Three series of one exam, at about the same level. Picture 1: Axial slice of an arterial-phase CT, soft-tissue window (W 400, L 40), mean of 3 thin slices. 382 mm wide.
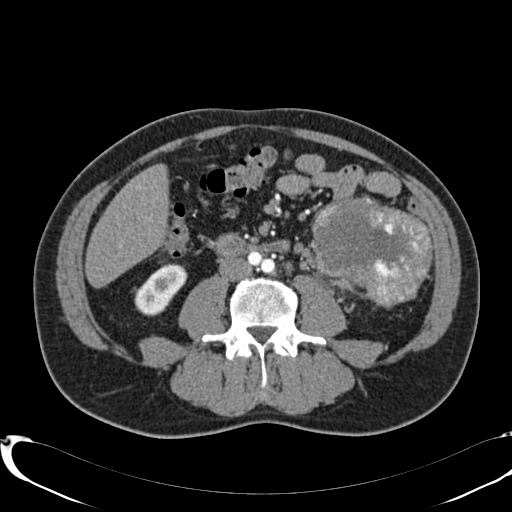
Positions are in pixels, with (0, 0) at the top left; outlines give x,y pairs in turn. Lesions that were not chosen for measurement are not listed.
The picture shows the region outlined for the tumor in the left kidney, 94 mm in long axis, about 55 HU; outline (364,197,383,208,405,211,420,220,429,236,430,260,416,294,407,300,384,306,369,299,364,287,358,283,324,273,317,263,314,246,314,224,319,212,336,201).
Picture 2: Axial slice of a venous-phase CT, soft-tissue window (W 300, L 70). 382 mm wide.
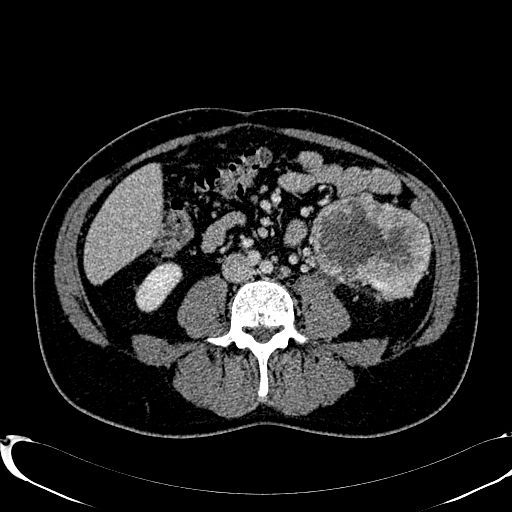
Region outlined for the tumor in the left kidney: 92 × 72 mm, averaging 65 HU; outline (366,193,377,200,399,208,421,220,428,233,430,255,426,269,411,295,380,300,376,297,377,291,372,285,339,281,325,273,318,261,313,238,314,220,321,209,336,201).
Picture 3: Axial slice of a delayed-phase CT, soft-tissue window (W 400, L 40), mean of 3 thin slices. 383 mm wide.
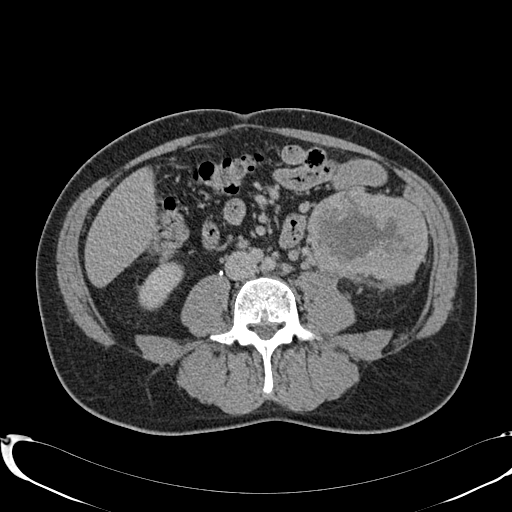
The picture shows the region outlined for the tumor in the left kidney, 89 × 62 mm, averaging 55 HU; outline (344,191,397,198,415,205,425,219,426,241,413,275,404,280,394,280,356,271,332,271,324,268,317,260,309,236,310,221,317,207,326,198).
The region outlined for the tumor in the left kidney measures 55 HU on picture 1 (arterial phase), 65 HU on picture 2 (venous phase) and 55 HU on picture 3 (delayed phase).
The tumor in the left kidney proved to be renal cell carcinoma of the clear cell type.